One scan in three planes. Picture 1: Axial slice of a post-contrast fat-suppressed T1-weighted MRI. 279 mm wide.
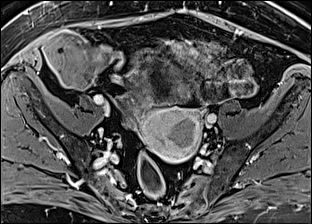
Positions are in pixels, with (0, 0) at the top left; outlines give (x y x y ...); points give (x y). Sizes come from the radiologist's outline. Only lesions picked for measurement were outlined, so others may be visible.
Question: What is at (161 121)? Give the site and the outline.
Answer: Tumor-bearing uterus, 53 × 48 mm; outline (178 107 194 113 199 121 199 133 192 152 180 158 166 158 156 154 147 143 142 132 142 120 148 113 153 110).
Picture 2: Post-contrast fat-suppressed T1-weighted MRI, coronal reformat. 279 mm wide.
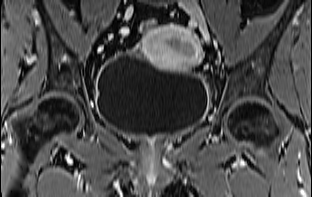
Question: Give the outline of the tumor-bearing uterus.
Answer: Outline (169 22 184 25 196 38 199 46 199 55 192 63 194 66 178 73 161 71 155 68 142 47 143 36 147 29), 54 × 46 mm.
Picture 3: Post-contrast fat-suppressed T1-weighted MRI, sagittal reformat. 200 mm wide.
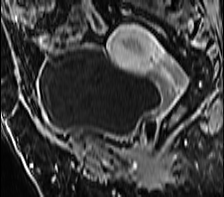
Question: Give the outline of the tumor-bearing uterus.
Answer: Outline (122 22 137 22 145 27 165 58 155 65 147 75 136 75 123 71 115 64 108 52 109 36), 55 mm in long axis.
Over the whole scan the tumor-bearing uterus measures 54 × 48 × 48 mm (long axis, short axis, height), about 59 mL.